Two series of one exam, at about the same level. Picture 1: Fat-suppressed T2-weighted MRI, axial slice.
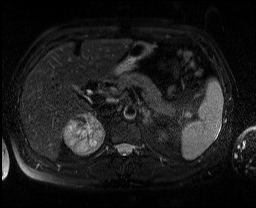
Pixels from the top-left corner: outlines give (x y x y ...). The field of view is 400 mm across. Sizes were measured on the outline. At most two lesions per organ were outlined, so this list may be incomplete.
FINDINGS: The picture shows a mass in the right kidney, 6.8 cm in long axis; outline (83 112 90 113 97 117 103 127 104 137 97 149 90 153 80 154 71 151 66 146 62 131 64 123 68 117).
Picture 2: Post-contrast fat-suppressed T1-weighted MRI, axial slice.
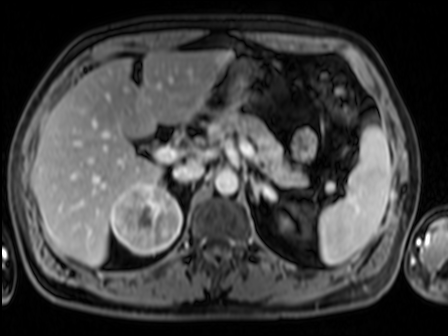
FINDINGS: The picture shows a mass in the right kidney, 6.5 × 6.3 cm; outline (141 184 152 184 165 190 176 201 182 216 176 239 163 249 147 254 136 253 124 246 115 236 110 220 115 199 129 188).
IMPRESSION: The mass in the right kidney proved to be clear cell RCC.